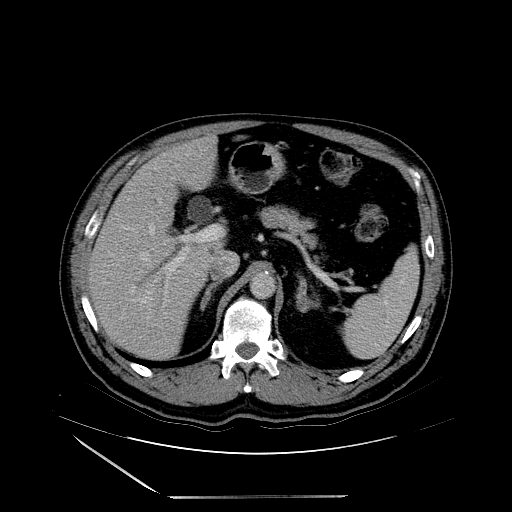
Axial slice of a contrast-enhanced CT, soft-tissue window (W 300, L 70).
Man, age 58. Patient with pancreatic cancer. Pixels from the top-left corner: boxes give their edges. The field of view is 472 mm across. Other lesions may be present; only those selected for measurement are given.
A mass in the left adrenal gland is seen (22 × 15 mm); box (left=298, top=296, right=321, bottom=311).